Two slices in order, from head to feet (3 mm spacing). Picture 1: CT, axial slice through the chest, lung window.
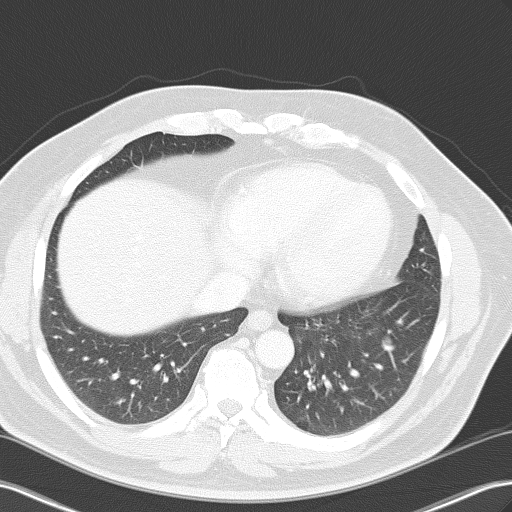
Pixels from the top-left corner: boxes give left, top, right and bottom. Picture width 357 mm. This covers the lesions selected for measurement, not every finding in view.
The edge of the left pulmonary lesion is seen (7 × 7 mm); <box>382 337 390 345</box>.
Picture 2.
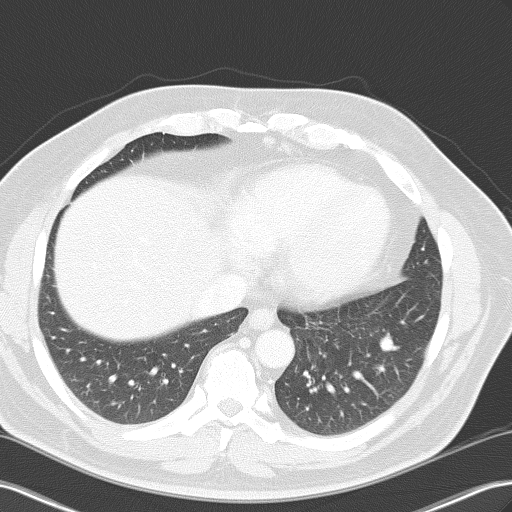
A left pulmonary lesion is seen (11 × 10 mm); <box>379 335 392 350</box>.